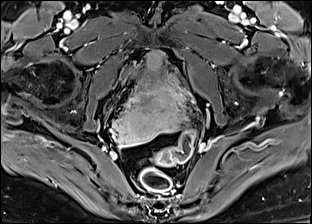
Oblique axial slice of a post-contrast fat-suppressed T1-weighted MRI.
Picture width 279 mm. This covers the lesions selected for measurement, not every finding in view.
- Uterus: 3.1 × 2.8 cm